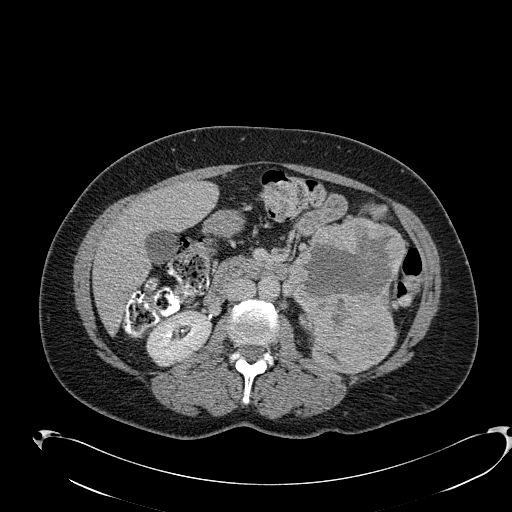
TECHNIQUE: CT, axial slice, soft-tissue window (W 400, L 40).
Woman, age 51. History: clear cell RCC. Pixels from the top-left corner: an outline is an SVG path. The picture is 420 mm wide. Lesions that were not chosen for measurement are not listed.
FINDINGS: A tumor in the left kidney is seen (12.6 × 9.2 cm, mean 65 HU); outline M348 217H363L389 226L400 234L404 246L403 258L389 288V310L395 331L393 347L379 362L357 369L344 365L318 341L313 322L294 299L289 281L292 265L315 232L324 226L341 223Z.